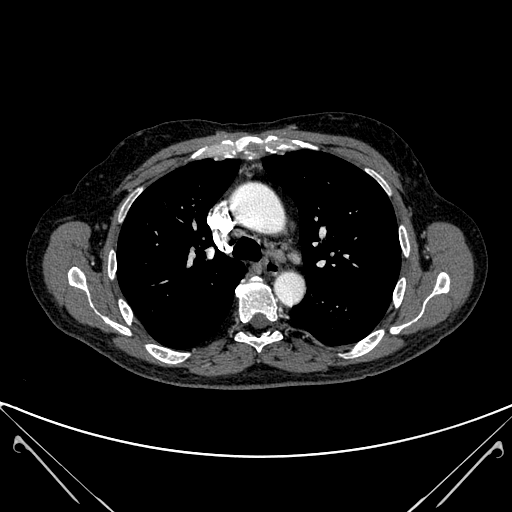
Axial slice of a contrast-enhanced CT through the chest, soft-tissue window.
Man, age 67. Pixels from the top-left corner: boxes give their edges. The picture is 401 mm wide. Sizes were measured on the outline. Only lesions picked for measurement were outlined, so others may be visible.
A mediastinal lymph node is seen (17 × 8 mm); box (left=266, top=250, right=286, bottom=261).